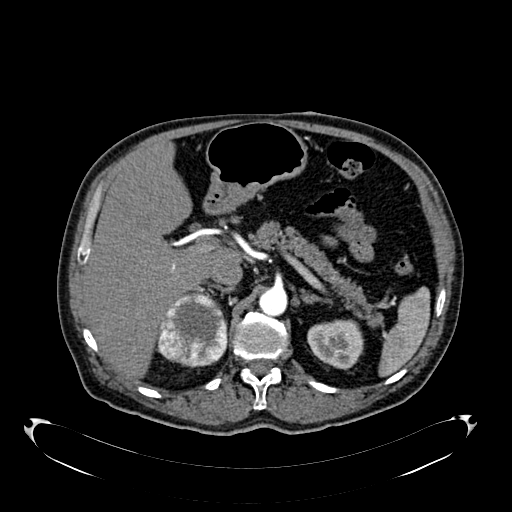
TECHNIQUE: Axial slice of an arterial-phase CT, soft-tissue window (W 350, L 50), mean of 3 thin slices.
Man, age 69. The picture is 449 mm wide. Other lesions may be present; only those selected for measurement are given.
FINDINGS: The picture shows a tumor in the right kidney, 68 mm in long axis, about 70 HU.
IMPRESSION: The tumor in the right kidney proved to be clear cell RCC.